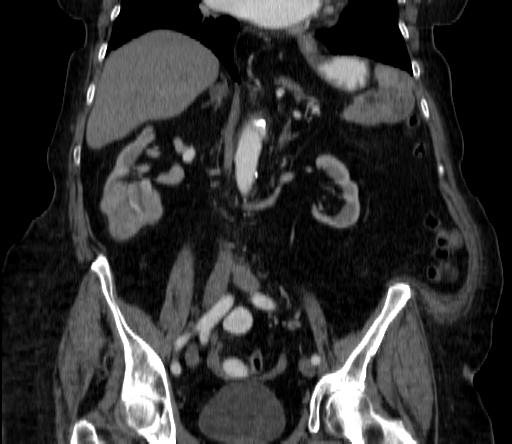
TECHNIQUE: Coronal reformat of a contrast-enhanced CT, soft-tissue window.
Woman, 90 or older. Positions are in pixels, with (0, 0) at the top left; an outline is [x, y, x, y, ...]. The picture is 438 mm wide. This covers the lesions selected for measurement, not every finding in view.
FINDINGS:
1. A mass in the right kidney is seen (60 mm in long axis); outline [147, 178, 159, 196, 162, 215, 156, 221, 142, 225, 123, 241, 117, 241, 111, 235, 107, 217, 101, 209, 102, 199, 110, 192, 113, 181, 129, 184].
2. The picture shows a lesion in the right adrenal gland, 18 × 14 mm; outline [220, 82, 227, 85, 227, 90, 224, 95, 219, 98, 211, 98, 209, 92, 210, 85].
IMPRESSION: The mass in the right kidney proved to be renal cell carcinoma of the clear cell type.